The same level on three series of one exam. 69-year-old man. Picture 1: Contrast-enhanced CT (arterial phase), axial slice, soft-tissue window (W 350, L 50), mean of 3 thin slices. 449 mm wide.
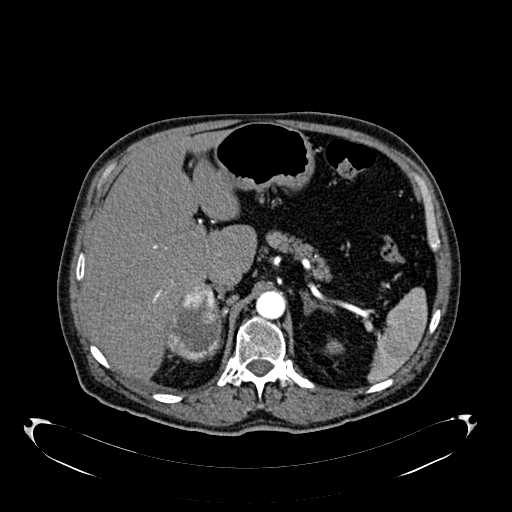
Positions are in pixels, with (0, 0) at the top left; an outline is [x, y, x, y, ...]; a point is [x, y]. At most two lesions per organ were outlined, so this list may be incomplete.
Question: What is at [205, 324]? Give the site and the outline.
Answer: Tumor in the right kidney, 6.9 × 4.9 cm, mean 50 HU; outline [204, 284, 212, 290, 219, 312, 220, 344, 211, 358, 191, 361, 167, 348, 166, 331, 172, 311, 182, 296, 194, 285].
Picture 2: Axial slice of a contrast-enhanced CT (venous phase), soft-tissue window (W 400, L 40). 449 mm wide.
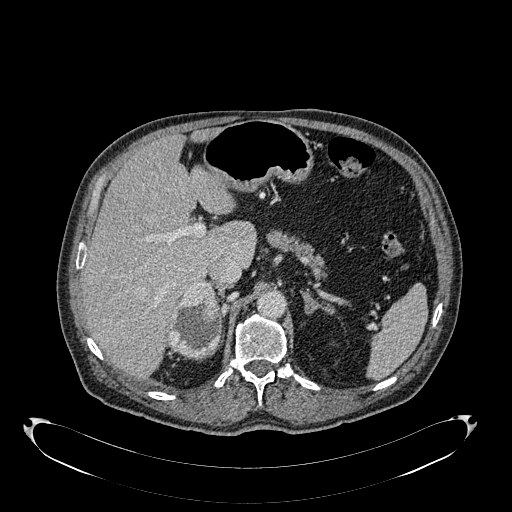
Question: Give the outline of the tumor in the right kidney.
Answer: Outline [201, 281, 209, 283, 216, 295, 221, 310, 221, 334, 218, 346, 208, 356, 188, 358, 168, 345, 166, 325, 173, 309, 187, 289, 195, 282], 6.9 × 5.0 cm, mean 65 HU.
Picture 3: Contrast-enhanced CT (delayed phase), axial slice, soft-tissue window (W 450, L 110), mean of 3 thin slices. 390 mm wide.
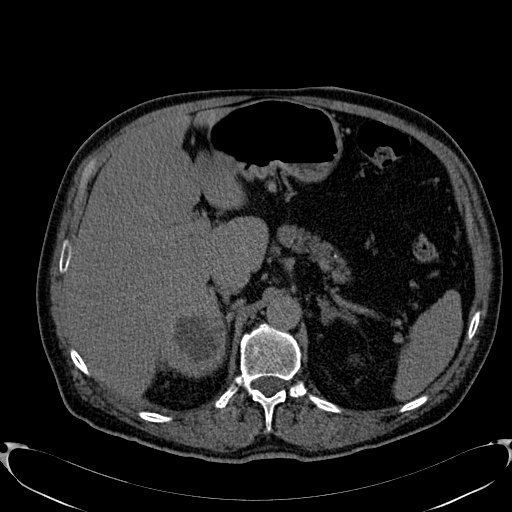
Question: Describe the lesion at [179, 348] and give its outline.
Answer: Tumor in the right kidney, 6.9 × 5.0 cm, about 45 HU; outline [203, 289, 209, 289, 215, 293, 226, 321, 226, 351, 216, 370, 201, 377, 189, 377, 165, 364, 161, 355, 161, 340, 168, 318, 175, 306, 186, 297].
Mean attenuation of the tumor in the right kidney: 50 HU on picture 1 (arterial phase), 65 HU on picture 2 (venous phase) and 45 HU on picture 3 (delayed phase).
The tumor in the right kidney proved to be clear cell renal cell carcinoma.